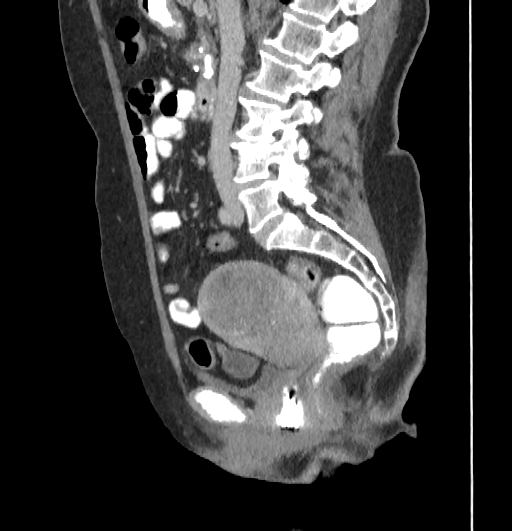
TECHNIQUE: Contrast-enhanced CT (venous phase), sagittal reformat, soft-tissue window (W 400, L 40).
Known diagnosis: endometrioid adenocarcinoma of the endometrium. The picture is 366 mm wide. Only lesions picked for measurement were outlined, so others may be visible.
FINDINGS: The tumor-bearing uterus is seen (9.5 × 6.4 cm, about 65 HU).